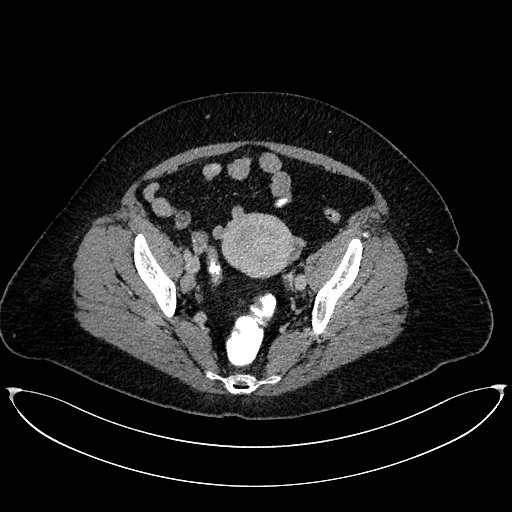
Picture 1: Venous-phase CT, axial slice, soft-tissue window (W 350, L 50).
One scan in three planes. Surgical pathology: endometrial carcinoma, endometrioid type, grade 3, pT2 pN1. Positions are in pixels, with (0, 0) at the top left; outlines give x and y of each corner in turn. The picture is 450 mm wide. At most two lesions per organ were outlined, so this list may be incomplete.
FINDINGS:
1. The picture shows a pelvic lymph node, 19 × 15 mm; <outline>192 274 195 279 195 285 193 289 184 293 181 289 180 278 183 275</outline>.
2. The uterus (wall and tumor together) is seen (62 × 56 mm); <outline>247 213 263 213 273 216 285 226 290 235 291 249 286 262 276 272 263 277 253 277 227 261 222 249 222 238 226 225 234 219</outline>.
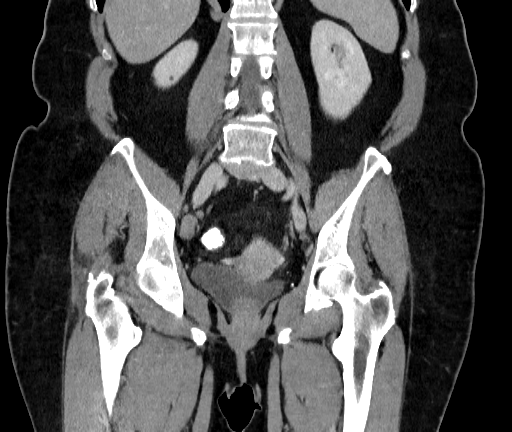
Picture 2: Contrast-enhanced CT (venous phase), coronal reformat, soft-tissue window.
FINDINGS:
1. The picture shows a pelvic lymph node, 14 mm in short axis; <outline>188 213 193 214 197 223 194 226 194 234 191 240 185 240 179 235 179 233 181 220 184 215</outline>.
2. The outer part of the uterus is seen (50 × 39 mm); <outline>257 237 269 242 282 258 267 279 251 284 240 275 243 273 226 261 238 257</outline>.
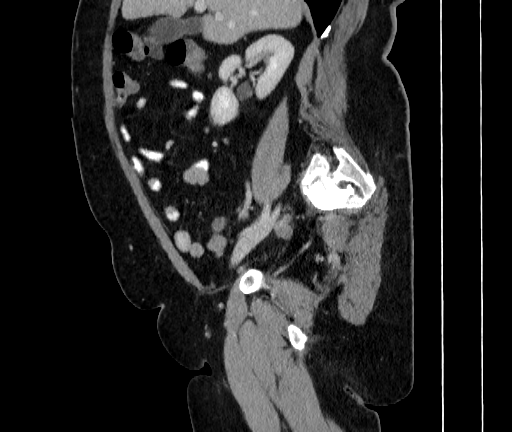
Picture 3: Sagittal reformat of a contrast-enhanced CT (venous phase), soft-tissue window.
FINDINGS: Pelvic lymph node: 25 × 16 mm; <outline>286 213 290 214 292 223 291 226 292 235 290 240 280 238 274 231 276 222</outline>.
Over the whole scan the pelvic lymph node measures 19 × 15 × 24 mm (long axis, short axis, height), about 3.1 mL.